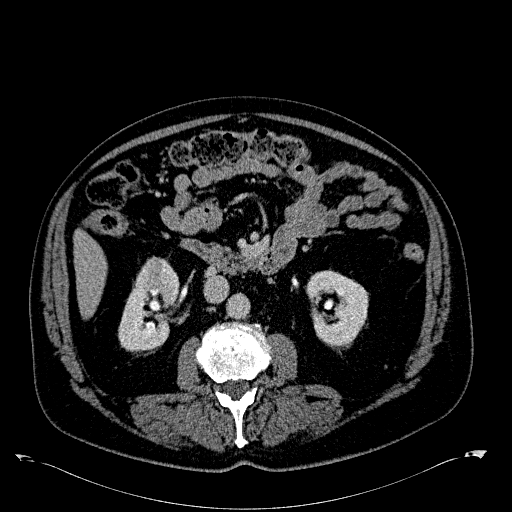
Picture 1: Axial slice of a delayed-phase CT, soft-tissue window (W 300, L 70).
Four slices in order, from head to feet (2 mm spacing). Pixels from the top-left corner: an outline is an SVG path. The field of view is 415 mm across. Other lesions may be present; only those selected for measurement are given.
[{"finding": "outer part of the right renal mass", "details": "34 × 29 mm", "outline": "M158 257L170 265L177 278L174 289L164 292L145 290L136 287L137 275L147 260Z"}]
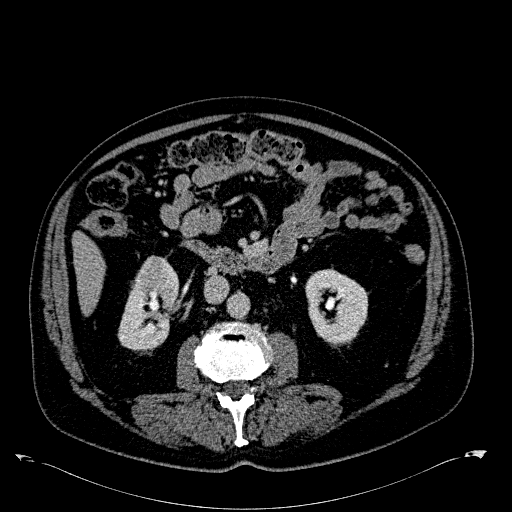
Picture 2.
[{"finding": "outer part of the right renal mass", "details": "36 × 32 mm", "outline": "M151 256H158L163 258L174 272L177 279V286L175 291L171 293L163 294L159 292H146L135 288V280L138 272L145 260Z"}]
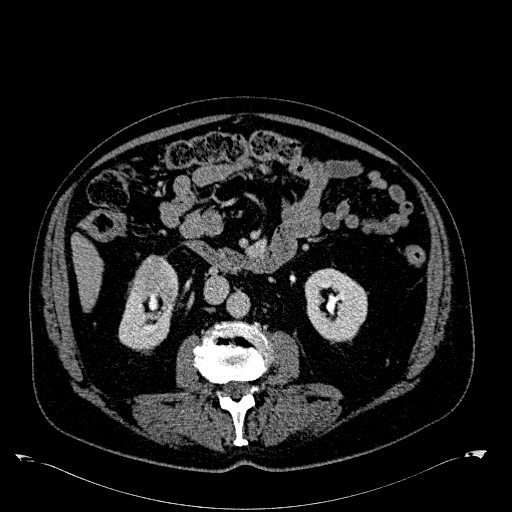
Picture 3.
[{"finding": "edge of the right renal mass", "details": "37 mm in long axis", "outline": "M155 255L160 256L176 273V289L171 295L165 296L157 294L144 295L135 291L134 283L136 273L148 257Z"}]
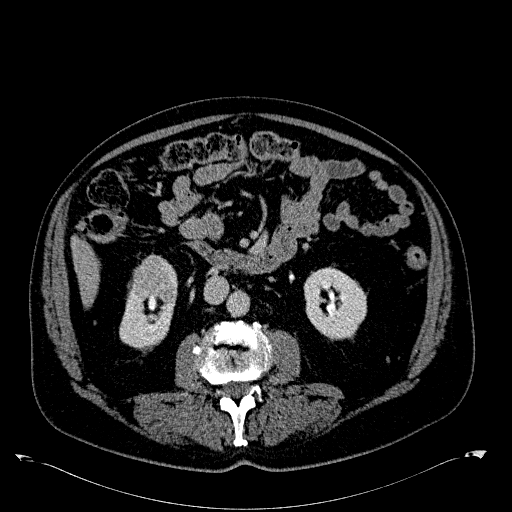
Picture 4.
[{"finding": "right renal mass", "details": "38 mm in long axis, about 100 HU", "outline": "M151 255L160 256L171 265L175 274L176 291L168 297L162 298L152 295L139 296L133 291L134 274L136 269L146 257Z"}]
Pathology of the right renal mass: clear cell renal cell carcinoma.